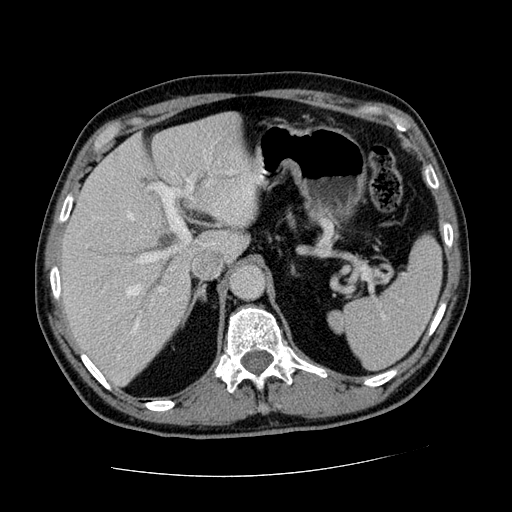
Picture 1: Axial slice of a CT, soft-tissue window (W 360, L 60).
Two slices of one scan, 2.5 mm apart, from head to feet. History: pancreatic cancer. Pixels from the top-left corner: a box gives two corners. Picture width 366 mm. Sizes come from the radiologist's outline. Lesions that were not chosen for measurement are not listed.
FINDINGS: Edge of the lesion in the liver: 0.7 × 0.6 cm; box x1=112 y1=149 x2=120 y2=157.
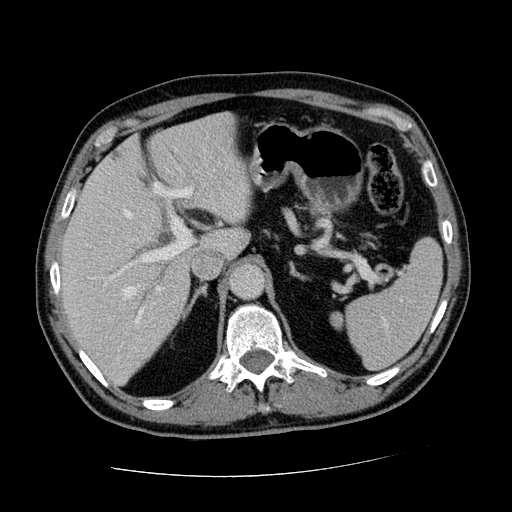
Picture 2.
FINDINGS: Lesion in the liver: 1.1 × 0.9 cm, averaging 65 HU; box x1=110 y1=149 x2=123 y2=162.